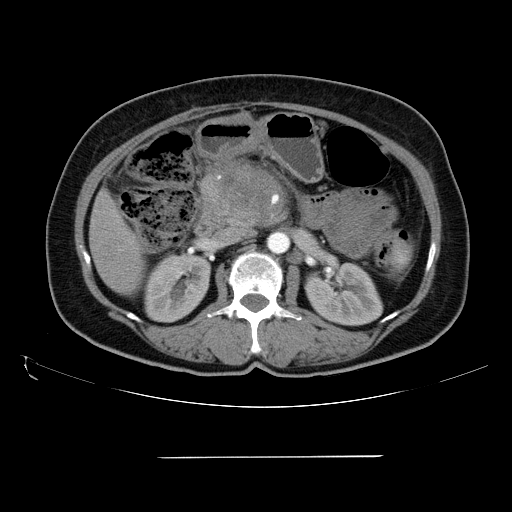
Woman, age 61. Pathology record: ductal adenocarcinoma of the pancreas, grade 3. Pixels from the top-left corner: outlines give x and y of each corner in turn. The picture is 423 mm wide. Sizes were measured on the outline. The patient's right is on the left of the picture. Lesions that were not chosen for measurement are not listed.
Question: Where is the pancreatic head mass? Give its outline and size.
Answer: <outline>232 160 244 160 267 171 285 188 287 197 284 209 276 218 263 223 223 222 219 216 221 198 216 185 220 167</outline>, 63 mm in long axis, mean 55 HU.
Axial slice of a contrast-enhanced CT, soft-tissue window (W 350, L 50).